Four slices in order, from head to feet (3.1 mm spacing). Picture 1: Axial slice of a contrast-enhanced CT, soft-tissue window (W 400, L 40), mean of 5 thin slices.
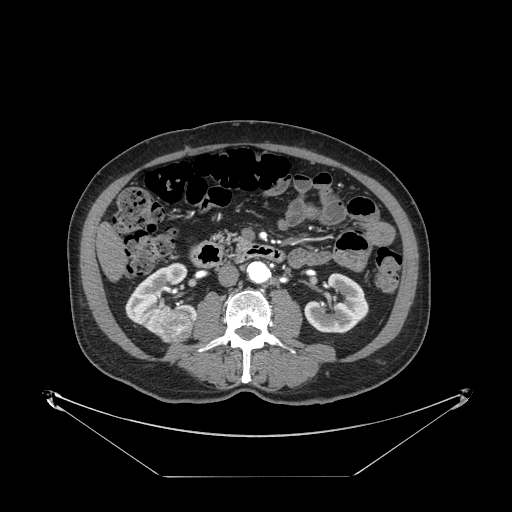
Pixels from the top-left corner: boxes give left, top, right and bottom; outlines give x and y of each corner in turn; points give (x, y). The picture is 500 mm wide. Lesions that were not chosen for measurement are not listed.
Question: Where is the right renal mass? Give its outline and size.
Answer: <outline>165 308 172 309 184 314 188 319 190 329 188 335 183 339 177 341 169 341 159 336 157 332 156 323 162 309</outline>, 36 mm in long axis, about 105 HU.
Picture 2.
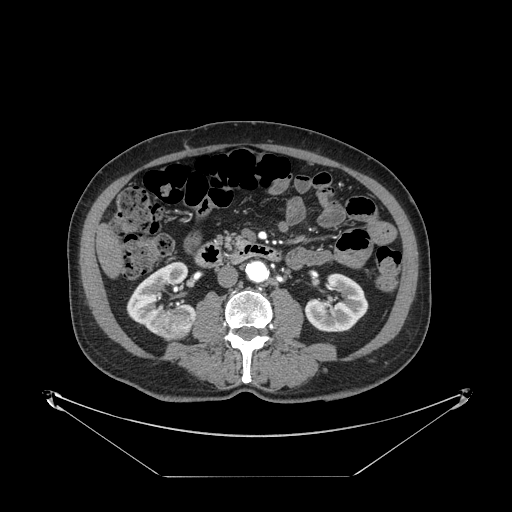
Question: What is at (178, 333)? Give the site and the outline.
Answer: Right renal mass, 31 mm in long axis, about 100 HU; <outline>166 312 174 312 182 315 187 319 188 321 188 330 184 336 176 339 169 339 163 337 160 335 158 328 159 321 161 316</outline>.
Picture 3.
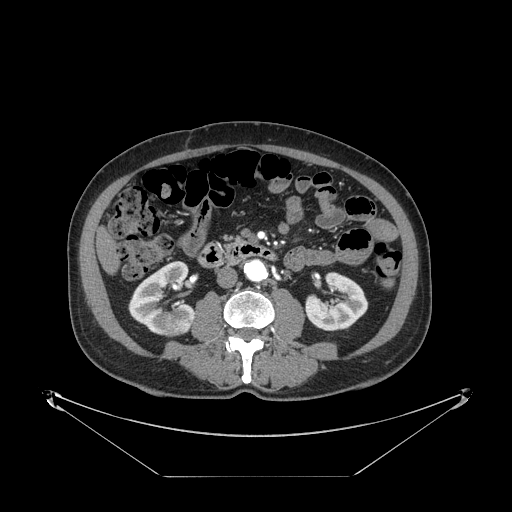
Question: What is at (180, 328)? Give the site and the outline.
Answer: Outer part of the right renal mass, 25 × 17 mm; <outline>168 318 182 318 188 323 187 330 179 334 169 335 164 330 164 323</outline>.
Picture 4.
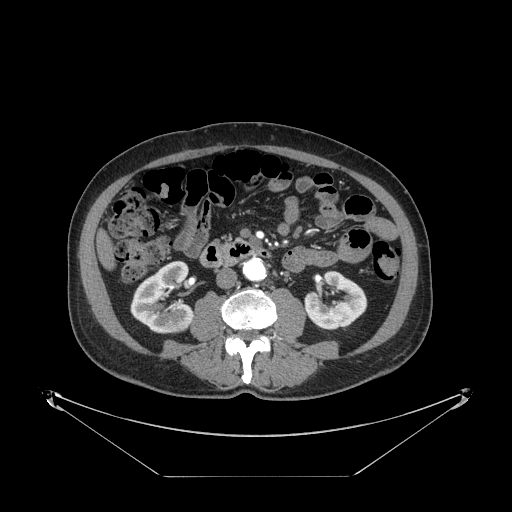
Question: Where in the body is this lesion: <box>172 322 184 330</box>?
Answer: Edge of the right renal mass, 13 × 9 mm.
Pathology of the right renal mass: clear cell renal cell carcinoma.